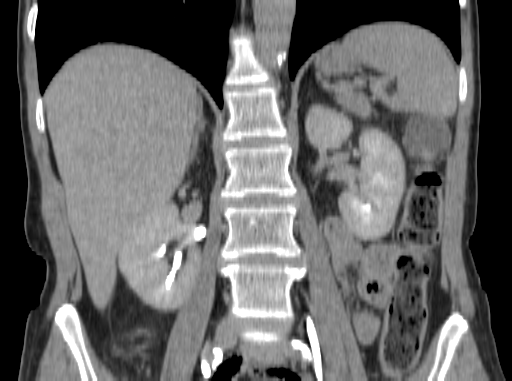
Coronal reformat of a delayed-phase CT, soft-tissue window.
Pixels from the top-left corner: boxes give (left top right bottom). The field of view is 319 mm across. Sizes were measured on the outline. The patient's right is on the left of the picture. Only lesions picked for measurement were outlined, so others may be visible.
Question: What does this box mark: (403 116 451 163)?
Answer: Mass in the left kidney, 32 × 29 mm.
Pathology of the mass in the left kidney: clear cell RCC.